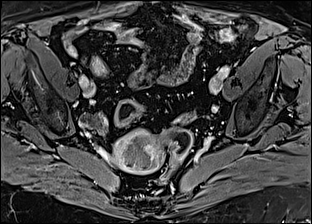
Picture 1: Post-contrast fat-suppressed T1-weighted MRI, axial slice.
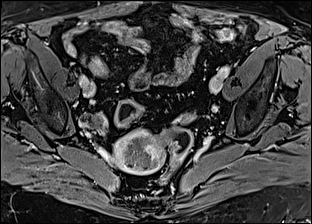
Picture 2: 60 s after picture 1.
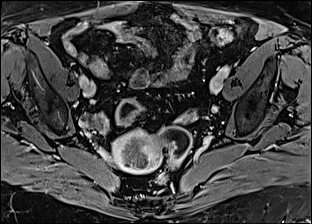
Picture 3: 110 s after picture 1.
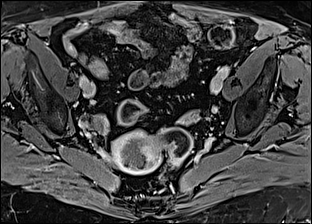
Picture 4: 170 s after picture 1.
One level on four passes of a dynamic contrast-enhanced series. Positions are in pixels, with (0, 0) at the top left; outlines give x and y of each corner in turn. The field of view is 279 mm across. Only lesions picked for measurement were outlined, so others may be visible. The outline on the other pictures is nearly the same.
[{"finding": "endometrial mass", "details": "32 × 31 mm", "outline": "<outline>136 137 145 139 145 143 141 148 140 152 151 160 152 164 150 169 138 170 130 169 122 166 119 154 122 145 127 141</outline>"}]
The endometrial mass proved to be endometrioid endometrial carcinoma.